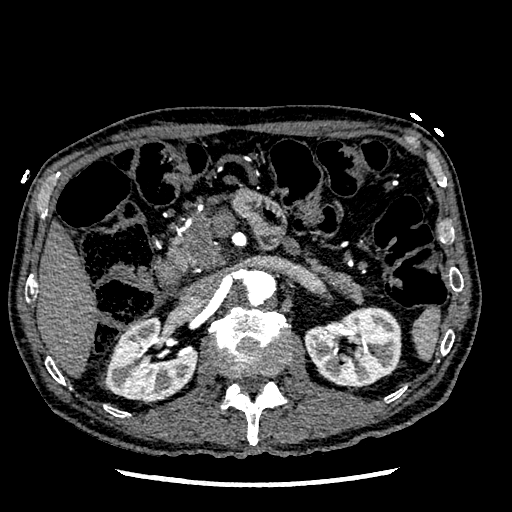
Picture 1: Arterial-phase CT, axial slice, soft-tissue window.
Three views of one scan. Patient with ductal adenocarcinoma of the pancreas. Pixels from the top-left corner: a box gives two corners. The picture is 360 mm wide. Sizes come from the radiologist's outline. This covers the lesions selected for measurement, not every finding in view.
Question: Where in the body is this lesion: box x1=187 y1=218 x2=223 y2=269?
Answer: Mass in the head of the pancreas, 38 × 20 mm.
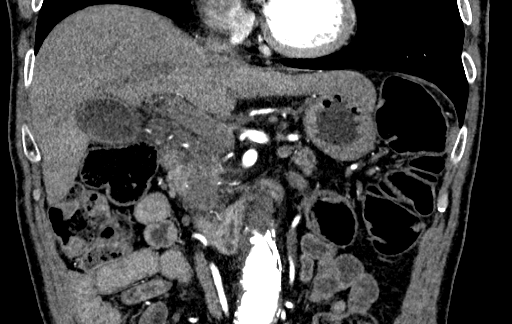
Picture 2: Arterial-phase CT, coronal reformat, soft-tissue window.
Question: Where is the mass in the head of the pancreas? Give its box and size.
Answer: Box x1=179 y1=168 x2=220 y2=205, 33 × 27 mm.
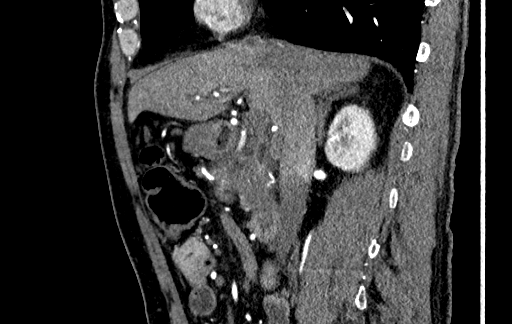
Picture 3: Sagittal reformat of a contrast-enhanced CT (arterial phase), soft-tissue window.
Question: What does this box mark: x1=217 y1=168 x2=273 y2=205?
Answer: Mass in the head of the pancreas, 44 × 29 mm.
In three dimensions the mass in the head of the pancreas is 38 × 20 mm across and 27 mm from top to bottom, with a volume near 12 mL.